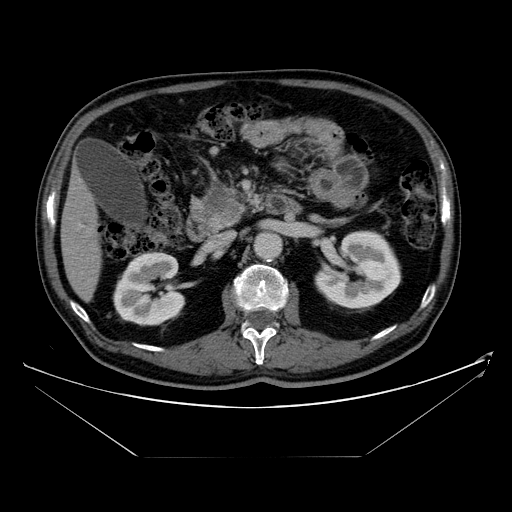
Axial slice of a contrast-enhanced CT, soft-tissue window.
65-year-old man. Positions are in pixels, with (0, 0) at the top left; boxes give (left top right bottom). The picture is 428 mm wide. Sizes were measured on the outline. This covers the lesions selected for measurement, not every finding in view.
Tumor in the head of the pancreas: 37 × 29 mm; box (201 186 243 223).
Tissue diagnosis of the tumor in the head of the pancreas: pancreatic ductal adenocarcinoma.